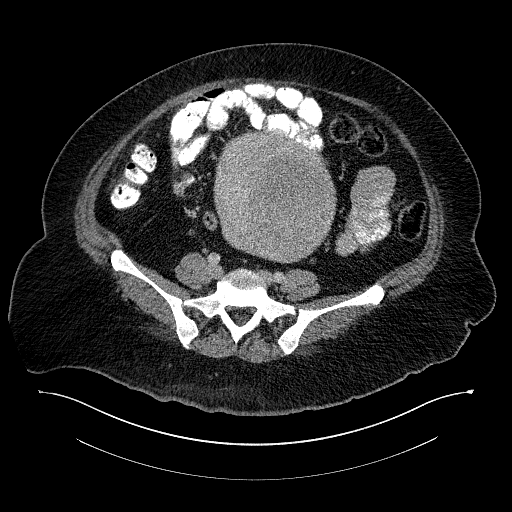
Picture 1: Contrast-enhanced CT, axial slice, soft-tissue window (W 350, L 50).
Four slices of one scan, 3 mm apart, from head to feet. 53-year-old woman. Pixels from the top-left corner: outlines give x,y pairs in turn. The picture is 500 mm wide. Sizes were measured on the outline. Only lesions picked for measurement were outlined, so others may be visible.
- Tumor-bearing uterus: 13.3 × 11.9 cm, mean 75 HU; outline (278,135,291,138,315,152,325,167,333,190,332,217,323,239,303,257,287,262,276,261,238,248,223,236,214,193,217,167,228,145,241,137)
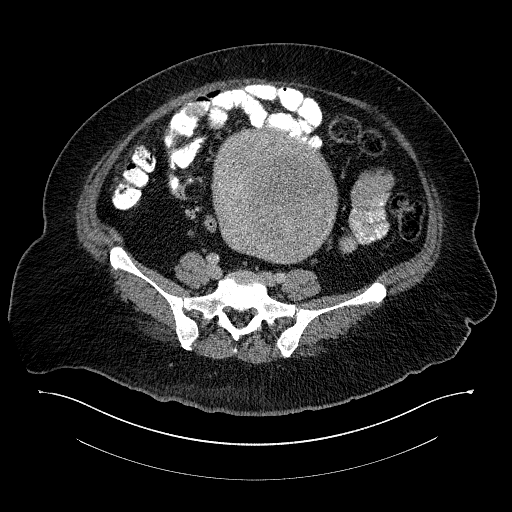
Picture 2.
- Tumor-bearing uterus: 13.9 × 12.3 cm, about 75 HU; outline (252,132,284,133,312,149,327,166,335,190,333,219,324,240,305,258,279,263,233,248,222,237,213,203,215,160,223,144,230,137)
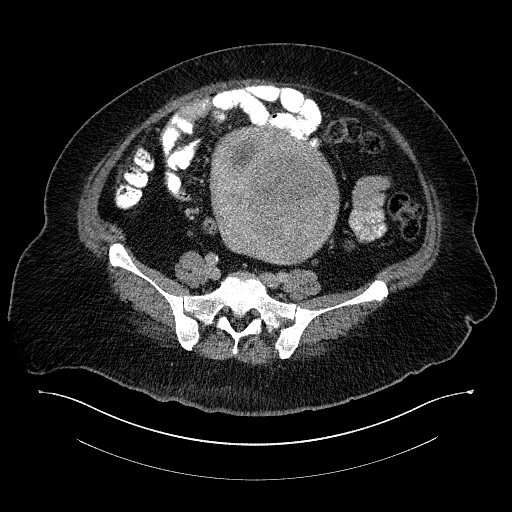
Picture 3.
- Tumor-bearing uterus: 14.5 cm in long axis, averaging 75 HU; outline (243,129,283,130,315,149,329,167,336,189,335,218,326,239,306,260,296,263,275,264,233,250,221,238,211,205,211,166,213,154,223,136)
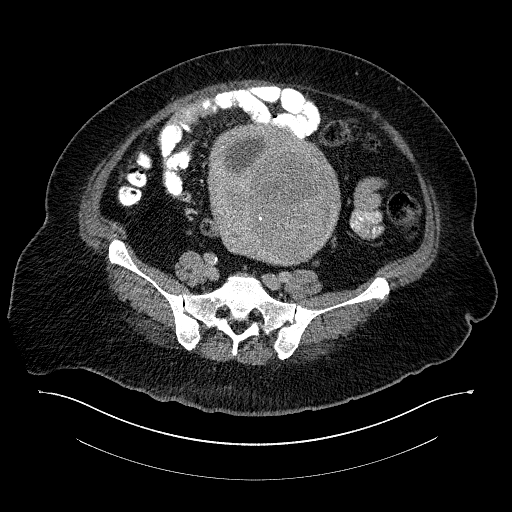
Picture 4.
- Tumor-bearing uterus: 15.1 × 12.9 cm, mean 70 HU; outline (238,126,281,127,316,148,334,172,337,187,336,221,326,243,308,260,296,265,274,265,230,251,220,238,209,206,209,156,216,138,222,132)
Tissue diagnosis of the tumor in the uterus: endometrial carcinoma, endometrioid type.